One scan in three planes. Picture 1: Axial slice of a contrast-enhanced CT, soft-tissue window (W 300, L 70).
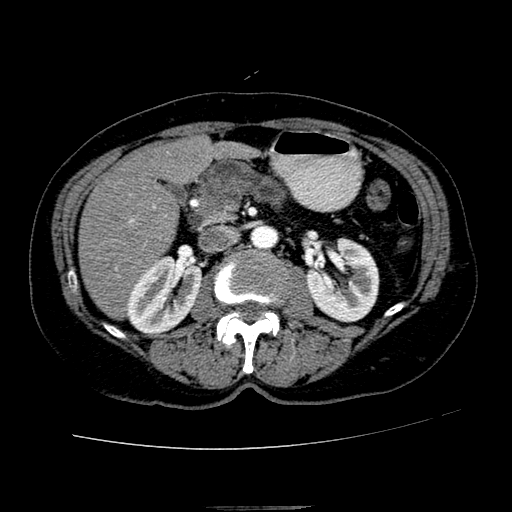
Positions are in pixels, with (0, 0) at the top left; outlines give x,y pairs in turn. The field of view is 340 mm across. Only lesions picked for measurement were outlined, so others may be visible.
Pancreatic lesion: 21 × 18 mm; outline (227,159,238,160,244,169,244,172,226,185,221,185,213,170,214,167,218,163).
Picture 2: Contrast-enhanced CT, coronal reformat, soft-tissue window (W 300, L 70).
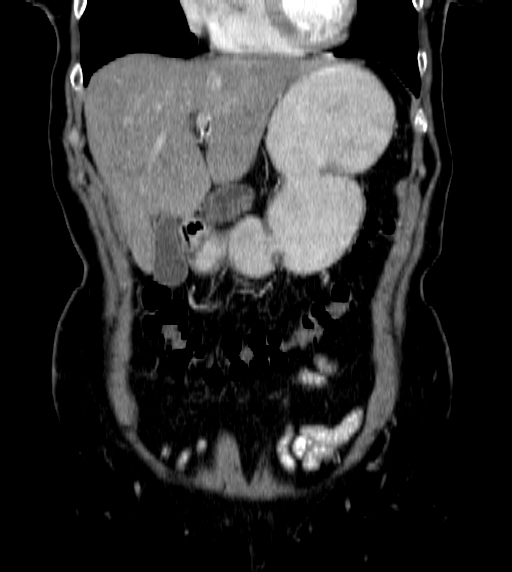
The picture shows a pancreatic lesion, 24 × 19 mm; outline (213,192,230,192,233,195,244,197,234,204,226,217,216,217,213,213,212,208,214,200,212,194).
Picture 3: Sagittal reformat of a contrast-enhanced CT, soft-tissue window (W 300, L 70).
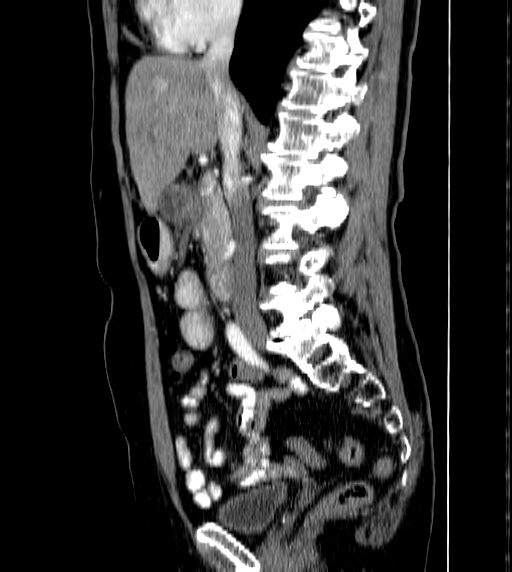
A pancreatic lesion is seen (22 mm in long axis); outline (168,192,185,192,185,198,178,208,175,217,163,217,159,208,162,202,161,196).
Whole pancreatic lesion: 21 × 18 mm across and 18 mm from top to bottom; volume about 2.7 mL.